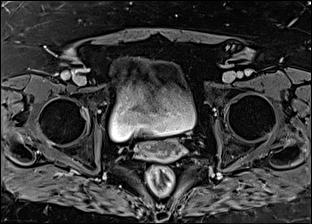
TECHNIQUE: Axial slice of a post-contrast fat-suppressed T1-weighted MRI.
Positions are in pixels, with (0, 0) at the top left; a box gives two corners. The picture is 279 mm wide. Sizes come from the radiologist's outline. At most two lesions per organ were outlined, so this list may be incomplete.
FINDINGS: The outer part of the uterus is seen (20 × 16 mm); box x1=152 y1=140 x2=171 y2=158.